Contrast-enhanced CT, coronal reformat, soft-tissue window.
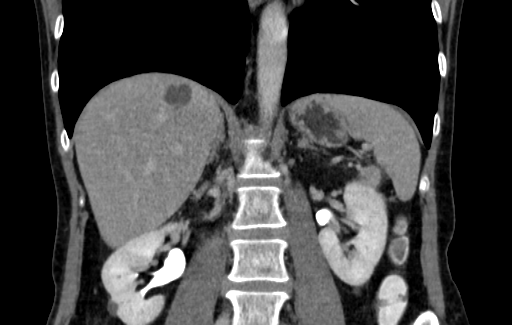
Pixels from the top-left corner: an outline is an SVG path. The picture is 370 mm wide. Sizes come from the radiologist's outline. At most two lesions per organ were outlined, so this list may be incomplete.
- Lesion in the liver: 24 mm in long axis; outline M167 83L190 84L193 94L184 110H171L162 97Z